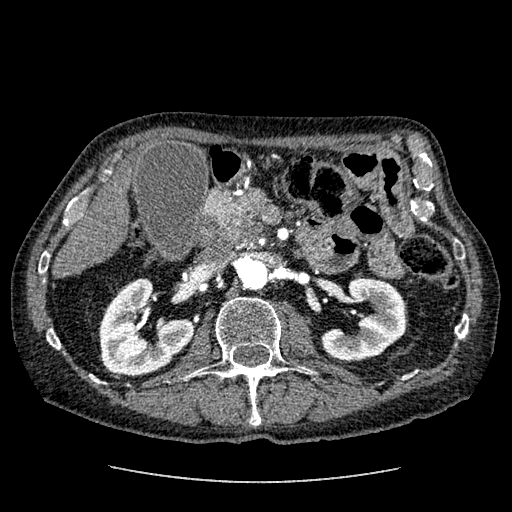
Picture 1: Axial slice of a contrast-enhanced CT (arterial phase), soft-tissue window (W 350, L 50).
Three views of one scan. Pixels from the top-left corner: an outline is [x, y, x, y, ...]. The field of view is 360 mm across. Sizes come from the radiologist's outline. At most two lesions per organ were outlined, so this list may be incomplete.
Measured lesion: Mass in the head of the pancreas: 46 × 34 mm, about 75 HU; outline [235, 199, 251, 208, 254, 215, 254, 229, 245, 242, 203, 248, 198, 244, 196, 238, 197, 222, 200, 215, 213, 205, 221, 201].
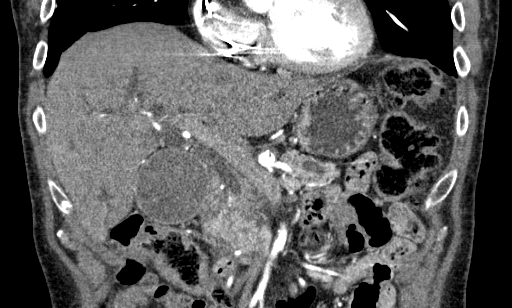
Picture 2: Coronal reformat of an arterial-phase CT, soft-tissue window (W 350, L 50).
Mass in the head of the pancreas: 51 × 41 mm, mean 80 HU; outline [219, 195, 266, 195, 260, 198, 263, 201, 259, 203, 259, 206, 250, 211, 254, 213, 249, 218, 257, 219, 254, 220, 257, 228, 252, 229, 257, 233, 253, 250, 228, 246, 229, 244, 222, 240, 224, 236, 212, 232, 215, 230, 213, 226, 220, 223, 198, 218, 197, 213, 203, 209, 207, 198].
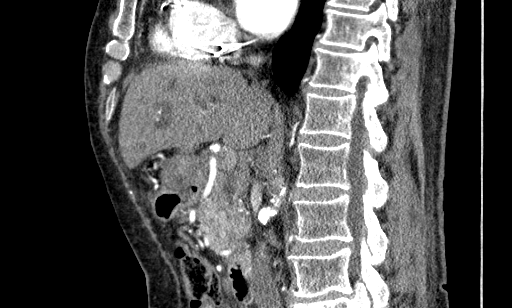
Picture 3: Sagittal reformat of a contrast-enhanced CT (arterial phase), soft-tissue window (W 350, L 50).
The picture shows a mass in the head of the pancreas, 44 × 38 mm, about 90 HU; outline [208, 195, 240, 195, 246, 197, 242, 199, 245, 205, 243, 210, 247, 215, 249, 226, 243, 232, 235, 234, 240, 236, 235, 238, 241, 240, 233, 244, 234, 246, 214, 250, 210, 245, 207, 232, 209, 229, 198, 226, 201, 223, 198, 220, 201, 217, 198, 215, 206, 210, 198, 207].
Whole mass in the head of the pancreas: 48 × 34 × 39 mm (long axis, short axis, height); volume about 28 mL.
Pathology of the mass in the head of the pancreas: ductal adenocarcinoma of the pancreas.